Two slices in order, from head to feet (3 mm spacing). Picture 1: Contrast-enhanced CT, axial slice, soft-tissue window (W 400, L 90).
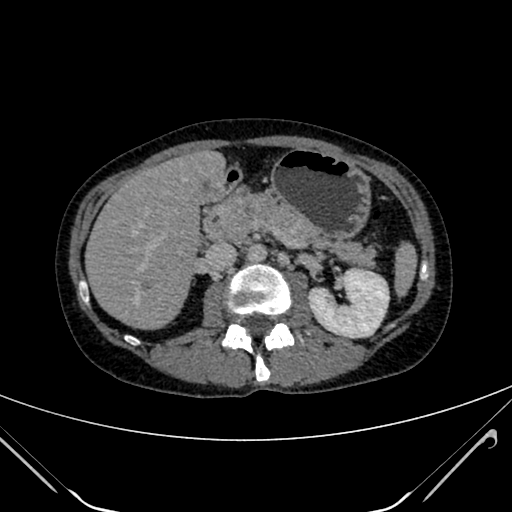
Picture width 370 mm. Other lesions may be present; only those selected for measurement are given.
Measured lesion: The picture shows the outer part of the tumor in the head of the pancreas, 12 × 12 mm.
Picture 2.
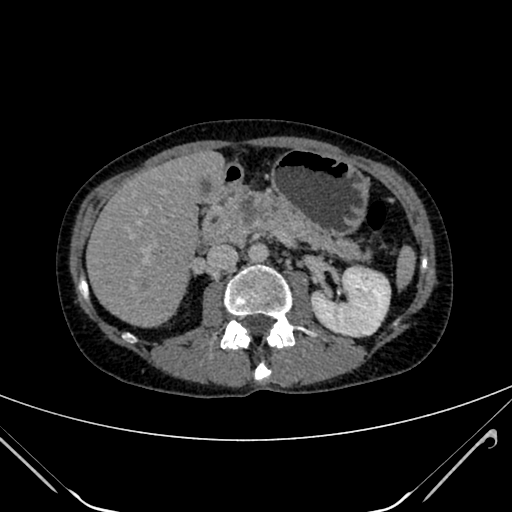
The picture shows a tumor in the head of the pancreas, 22 × 19 mm, about 60 HU.
The tumor in the head of the pancreas proved to be ductal adenocarcinoma of the pancreas.